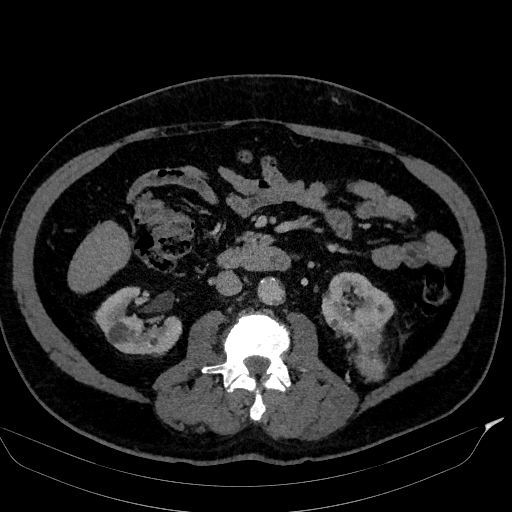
Picture 1: Axial slice of a contrast-enhanced CT (venous phase), soft-tissue window (W 400, L 90).
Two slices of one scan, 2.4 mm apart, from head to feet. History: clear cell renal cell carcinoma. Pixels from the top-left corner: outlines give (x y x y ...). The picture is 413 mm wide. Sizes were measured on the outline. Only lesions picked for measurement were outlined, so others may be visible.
FINDINGS: Outer part of the mass in the left kidney: 50 × 23 mm; outline (365 321 378 325 381 332 378 354 385 366 385 374 377 381 365 380 355 362 355 327).
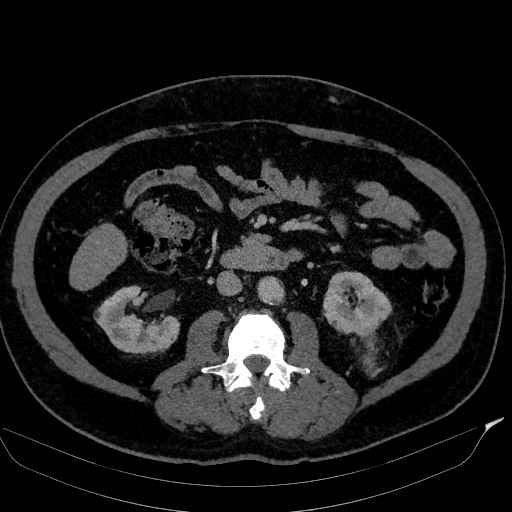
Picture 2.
FINDINGS: Outer part of the mass in the left kidney: 37 × 13 mm; outline (366 333 373 333 376 336 378 372 374 377 368 377 362 368 362 358 365 350 362 336).